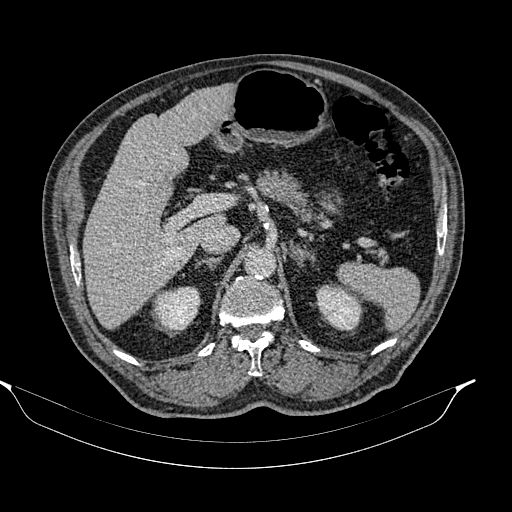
Picture 1: Axial slice of a venous-phase CT, soft-tissue window (W 400, L 40).
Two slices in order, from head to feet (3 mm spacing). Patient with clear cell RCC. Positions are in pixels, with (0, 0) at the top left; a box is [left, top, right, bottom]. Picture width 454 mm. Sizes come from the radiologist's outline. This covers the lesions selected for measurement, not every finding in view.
Measured lesion:
- Lesion in the left adrenal gland: 1.7 × 1.2 cm, averaging 30 HU; box [288, 246, 304, 262]
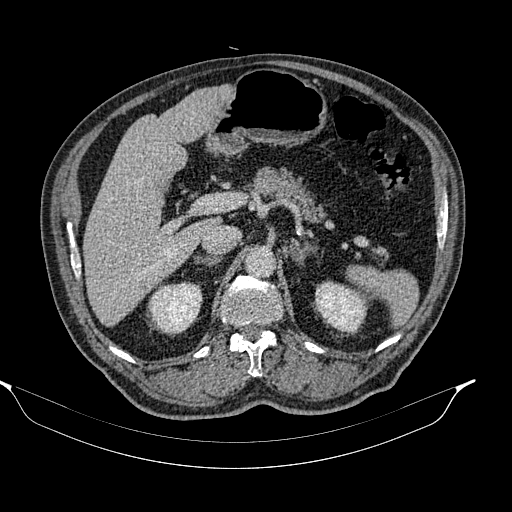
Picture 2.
- Lesion in the left adrenal gland: 1.9 cm in long axis, about 30 HU; box [289, 244, 304, 263]